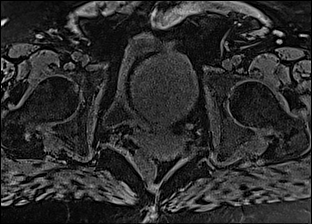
Picture 1: Axial slice of a post-contrast fat-suppressed T1-weighted MRI.
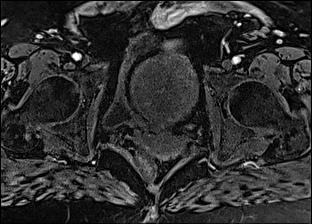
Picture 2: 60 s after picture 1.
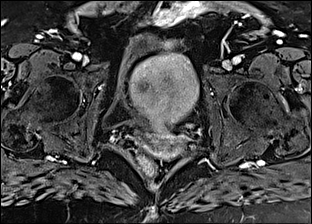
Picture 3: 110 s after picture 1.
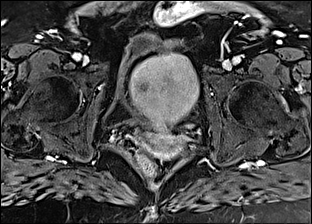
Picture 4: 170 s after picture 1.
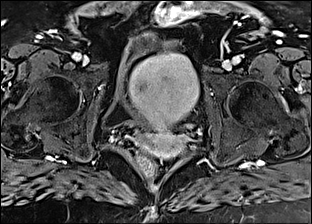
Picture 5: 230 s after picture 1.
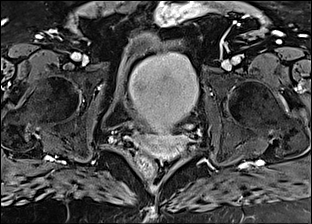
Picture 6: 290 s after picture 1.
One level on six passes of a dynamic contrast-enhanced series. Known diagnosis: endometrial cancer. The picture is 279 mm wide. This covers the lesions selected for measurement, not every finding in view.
Uterus (wall and tumor together): 97 × 63 mm.